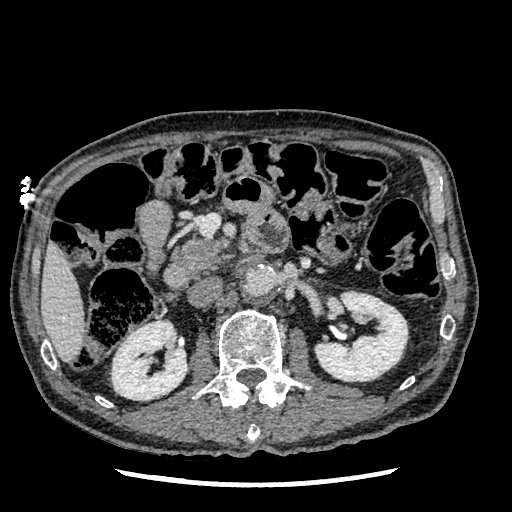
Picture 1: Venous-phase CT, axial slice, soft-tissue window (W 350, L 50).
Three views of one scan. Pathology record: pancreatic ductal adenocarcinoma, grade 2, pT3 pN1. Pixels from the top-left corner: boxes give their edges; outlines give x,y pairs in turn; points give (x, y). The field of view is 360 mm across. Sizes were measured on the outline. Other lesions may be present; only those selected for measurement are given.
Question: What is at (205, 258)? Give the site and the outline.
Answer: Pancreatic head mass, 35 × 23 mm, mean 70 HU; outline (195,240,217,241,221,250,208,268,195,272,178,267,175,264,178,251,184,244).
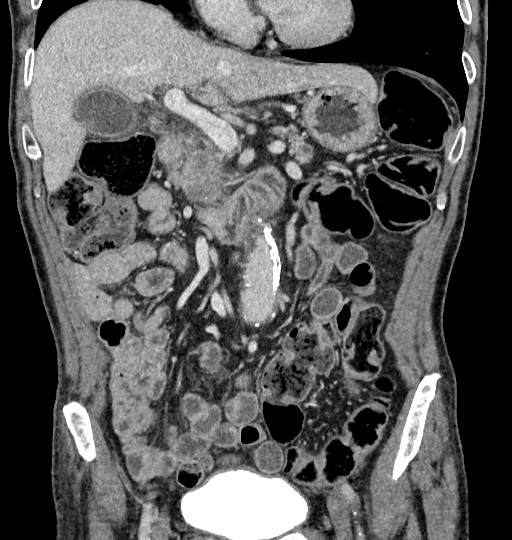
Picture 2: Coronal reformat of a contrast-enhanced CT (venous phase), soft-tissue window (W 350, L 50).
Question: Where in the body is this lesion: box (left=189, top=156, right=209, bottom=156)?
Answer: Pancreatic head mass (part 1 of 2), 14 mm in long axis.
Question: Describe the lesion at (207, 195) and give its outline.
Answer: Pancreatic head mass (part 2 of 2), 32 mm in long axis, mean 65 HU; outline (198,159,209,159,208,167,218,171,222,179,220,192,211,201,194,201,180,187,191,183,189,165).
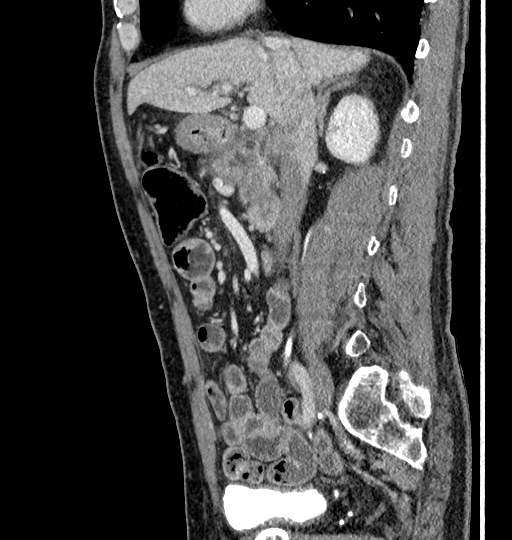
Picture 3: Venous-phase CT, sagittal reformat, soft-tissue window (W 350, L 50).
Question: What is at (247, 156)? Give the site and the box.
Answer: Pancreatic head mass (part 1 of 2), 27 × 1 mm; box (left=221, top=156, right=259, bottom=156).
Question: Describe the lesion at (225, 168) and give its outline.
Answer: Pancreatic head mass (part 2 of 2), 47 × 26 mm, mean 65 HU; outline (214,159,249,159,257,162,253,164,265,171,263,183,271,187,271,192,259,197,257,201,244,201,239,194,239,183,223,179,226,177,218,170,217,162).
Whole pancreatic head mass: 35 × 23 × 32 mm (long axis, short axis, height); volume about 11 mL.